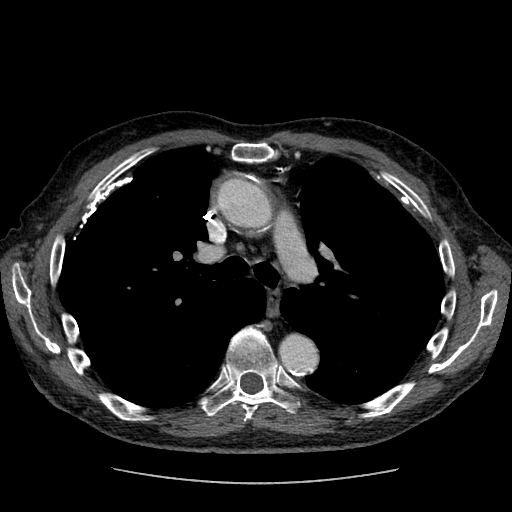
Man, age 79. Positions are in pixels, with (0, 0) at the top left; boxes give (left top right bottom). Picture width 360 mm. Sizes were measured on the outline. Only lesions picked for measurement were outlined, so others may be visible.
A mediastinal lymph node is seen (7 × 7 mm); box (235 241 244 250).
Contrast-enhanced CT, axial slice through the chest, soft-tissue window, mean of 5 thin slices.